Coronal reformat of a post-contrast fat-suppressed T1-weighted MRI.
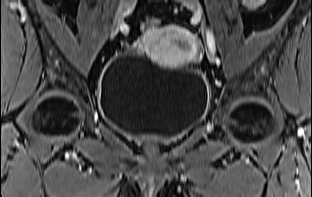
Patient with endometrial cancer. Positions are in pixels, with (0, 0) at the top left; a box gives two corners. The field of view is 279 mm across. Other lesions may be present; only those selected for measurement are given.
- Tumor-bearing uterus: 5.3 × 4.2 cm; box x1=140 y1=22 x2=198 y2=68